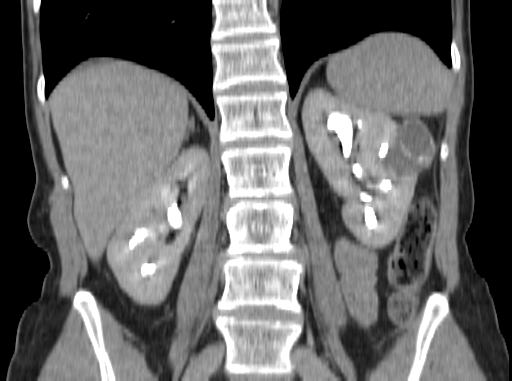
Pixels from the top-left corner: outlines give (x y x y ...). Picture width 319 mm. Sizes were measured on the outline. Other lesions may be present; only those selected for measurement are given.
Measured lesion:
- Left renal mass: 4.4 × 3.0 cm, about 45 HU; outline (413 113 428 129 435 149 434 155 427 167 410 179 391 179 382 170 379 161 386 151 388 141 403 117)
Tissue diagnosis of the left renal mass: renal cell carcinoma of the clear cell type.
Contrast-enhanced CT (delayed phase), coronal reformat, soft-tissue window (W 400, L 50).